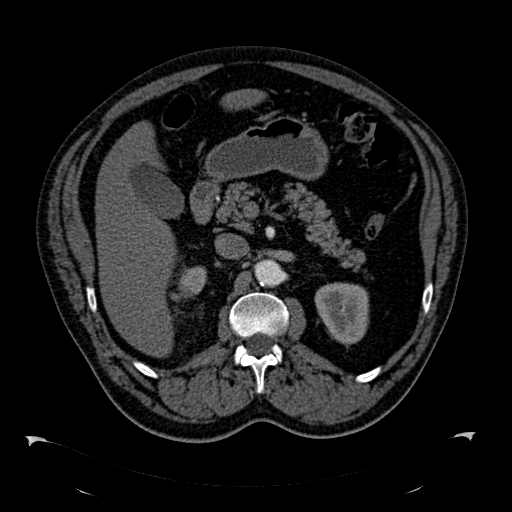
Picture 1: Axial slice of a contrast-enhanced CT, soft-tissue window (W 450, L 110), mean of 3 thin slices.
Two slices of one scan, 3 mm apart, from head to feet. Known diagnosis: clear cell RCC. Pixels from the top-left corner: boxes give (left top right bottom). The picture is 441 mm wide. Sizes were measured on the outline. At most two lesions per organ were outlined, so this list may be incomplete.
FINDINGS: The outer part of the mass in the right kidney is seen (1.6 × 1.2 cm); box (177 284 194 298).
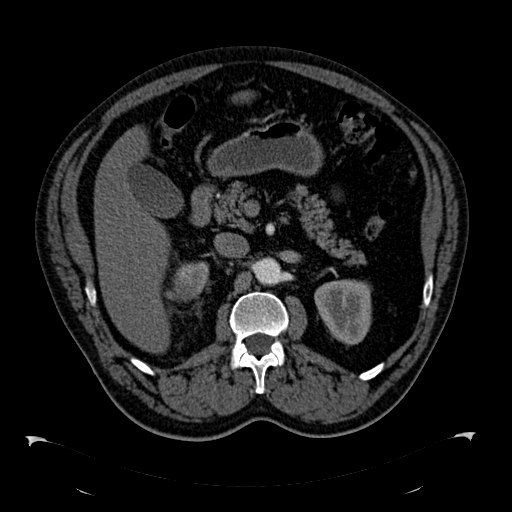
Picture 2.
FINDINGS: The picture shows the edge of the mass in the right kidney, 2.7 × 2.4 cm; box (169 275 198 302).